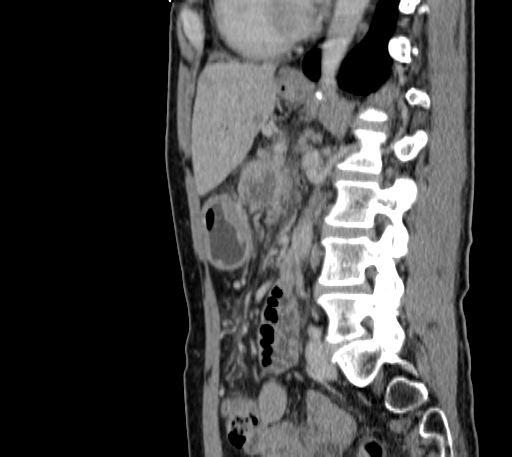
Sagittal reformat of a contrast-enhanced CT, soft-tissue window.
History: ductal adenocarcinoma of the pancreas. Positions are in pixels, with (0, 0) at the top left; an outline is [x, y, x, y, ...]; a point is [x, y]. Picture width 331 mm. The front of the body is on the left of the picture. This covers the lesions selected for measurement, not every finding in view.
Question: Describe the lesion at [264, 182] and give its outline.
Answer: Tumor in the head of the pancreas, 2.9 × 2.7 cm; outline [247, 172, 271, 172, 278, 179, 277, 187, 280, 191, 273, 203, 262, 212, 251, 212, 241, 203, 237, 196, 236, 183].